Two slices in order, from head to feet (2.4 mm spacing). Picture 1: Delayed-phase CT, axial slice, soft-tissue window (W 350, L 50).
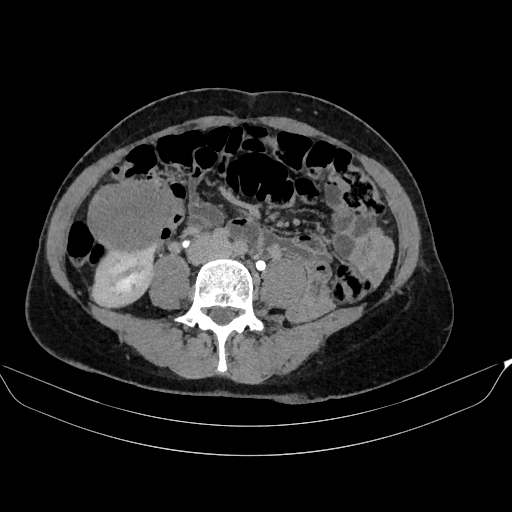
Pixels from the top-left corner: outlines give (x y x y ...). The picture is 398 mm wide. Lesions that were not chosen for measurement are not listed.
The picture shows a right renal mass, 7.0 × 5.6 cm, averaging 40 HU; outline (142 180 167 189 173 198 172 209 157 241 149 247 130 253 115 252 100 243 91 231 88 212 94 196 101 189 121 182).
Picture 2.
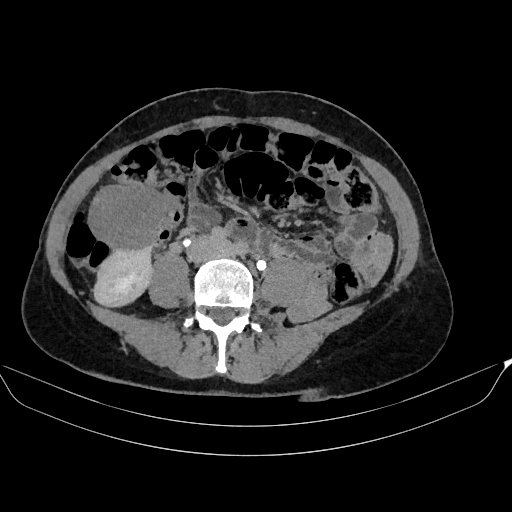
Right renal mass: 6.5 × 5.4 cm, mean 40 HU; outline (121 184 140 184 166 194 168 201 167 214 152 244 138 250 121 250 107 245 94 235 88 216 95 196 103 188).
The right renal mass proved to be clear cell renal cell carcinoma.